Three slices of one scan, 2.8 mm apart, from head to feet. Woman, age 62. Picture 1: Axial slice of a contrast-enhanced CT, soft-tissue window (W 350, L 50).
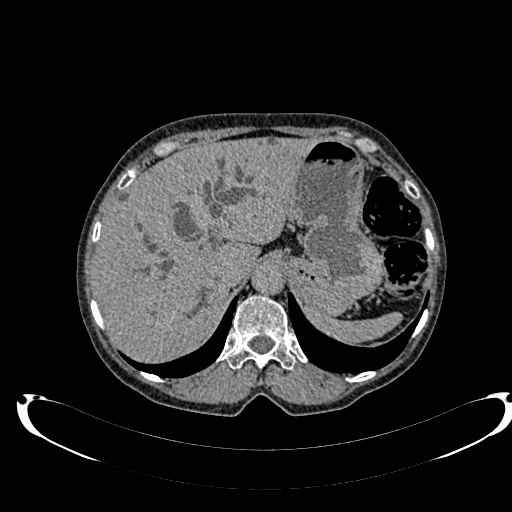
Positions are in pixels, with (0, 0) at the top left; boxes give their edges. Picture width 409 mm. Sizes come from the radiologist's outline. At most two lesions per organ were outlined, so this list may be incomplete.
The picture shows a lesion in the liver, 0.8 cm in long axis; box (left=267, top=137, right=276, bottom=144).
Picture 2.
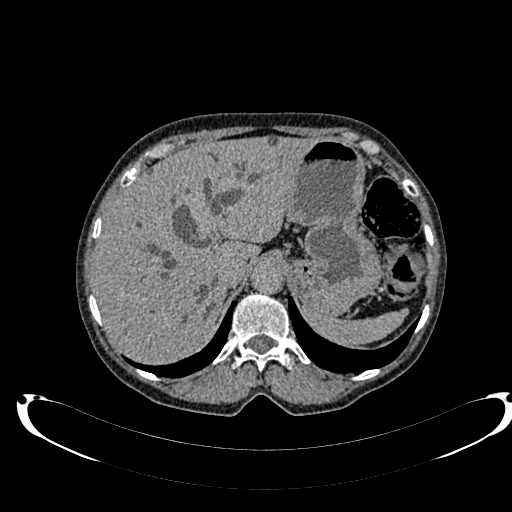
Lesion in the liver: 1.0 × 0.9 cm; box (left=268, top=136, right=279, bottom=146).
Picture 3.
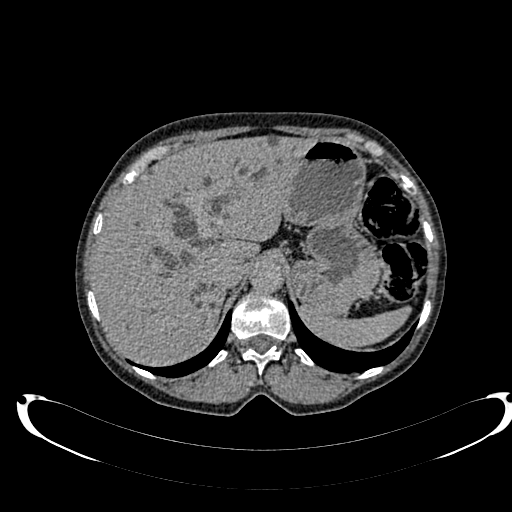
Lesion in the liver: 1.1 × 0.9 cm; box (left=266, top=136, right=279, bottom=146).